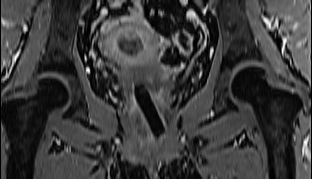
Coronal reformat of a post-contrast fat-suppressed T1-weighted MRI.
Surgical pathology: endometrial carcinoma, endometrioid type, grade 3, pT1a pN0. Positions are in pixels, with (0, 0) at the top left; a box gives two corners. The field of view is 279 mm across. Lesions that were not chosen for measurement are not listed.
The picture shows the uterus (wall and tumor together), 54 × 39 mm; box x1=100 y1=25 x2=160 y2=68.